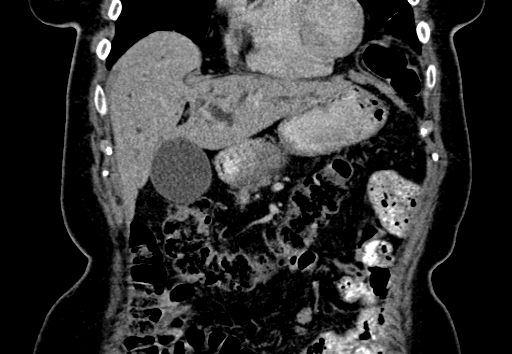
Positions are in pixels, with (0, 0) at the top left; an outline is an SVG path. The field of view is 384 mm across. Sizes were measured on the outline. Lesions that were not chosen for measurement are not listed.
FINDINGS: The picture shows a mass in the head of the pancreas, 3.1 cm in long axis, mean 45 HU; outline M249 169L253 170L252 172L270 174L267 179L270 182L258 183L260 187L254 191L248 192L251 193L247 196L250 200L238 199L235 193L238 190L233 187L236 185L231 181L232 177L240 176L238 174L245 172L244 170Z.
IMPRESSION: Tissue diagnosis of the mass in the head of the pancreas: ductal adenocarcinoma of the pancreas.
Contrast-enhanced CT, coronal reformat, soft-tissue window (W 300, L 70).